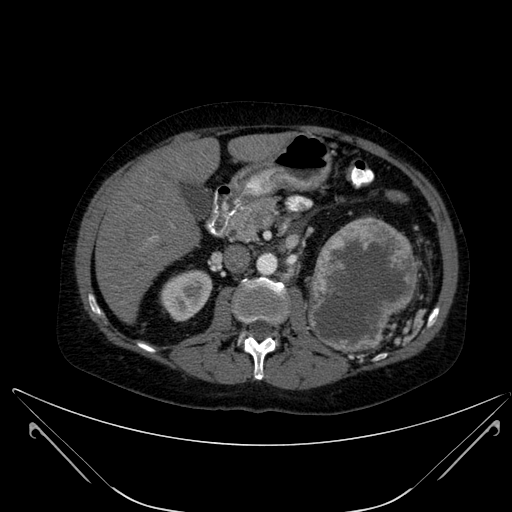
Axial slice of a contrast-enhanced CT, soft-tissue window, mean of 3 thin slices.
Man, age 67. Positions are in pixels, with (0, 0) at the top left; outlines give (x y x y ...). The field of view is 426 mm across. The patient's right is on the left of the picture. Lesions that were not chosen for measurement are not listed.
- Mass in the left kidney: 114 mm in long axis; outline (372 218 396 229 409 243 416 269 414 287 408 303 389 316 377 344 356 351 342 351 322 343 310 327 307 310 311 279 319 253 330 236 353 221)
Pathology of the mass in the left kidney: clear cell RCC.